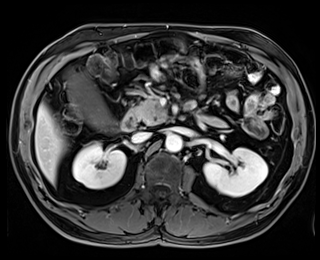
Post-contrast fat-suppressed T1-weighted MRI, axial slice.
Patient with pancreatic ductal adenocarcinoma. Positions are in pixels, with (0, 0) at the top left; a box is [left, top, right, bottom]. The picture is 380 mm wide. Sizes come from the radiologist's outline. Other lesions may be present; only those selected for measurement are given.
The picture shows the outer part of the pancreatic head mass, 8 × 7 mm; box [154, 104, 159, 109].